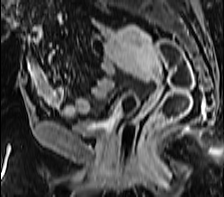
TECHNIQUE: Post-contrast fat-suppressed T1-weighted MRI, sagittal reformat.
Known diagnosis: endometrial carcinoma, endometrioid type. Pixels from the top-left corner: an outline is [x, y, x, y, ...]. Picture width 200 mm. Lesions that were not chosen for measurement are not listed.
FINDINGS:
1. Tumor-bearing uterus (part 1 of 2): 60 × 40 mm; outline [128, 25, 139, 27, 151, 38, 150, 46, 158, 54, 158, 67, 163, 77, 160, 80, 145, 82, 128, 71, 122, 71, 107, 55, 105, 45, 109, 38].
2. The tumor-bearing uterus (part 2 of 2) is seen (30 mm in long axis); outline [159, 85, 161, 85, 163, 89, 155, 104, 146, 111, 140, 111, 150, 94].